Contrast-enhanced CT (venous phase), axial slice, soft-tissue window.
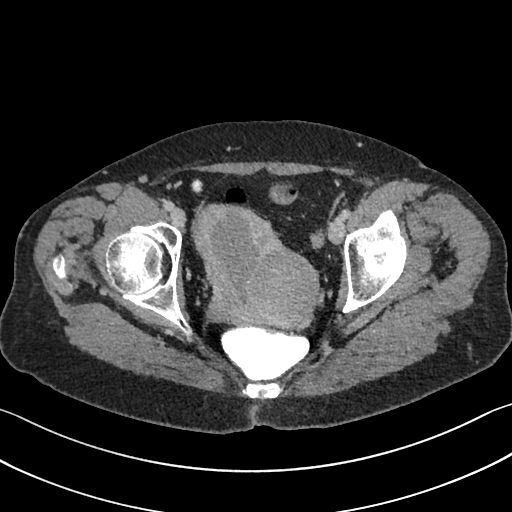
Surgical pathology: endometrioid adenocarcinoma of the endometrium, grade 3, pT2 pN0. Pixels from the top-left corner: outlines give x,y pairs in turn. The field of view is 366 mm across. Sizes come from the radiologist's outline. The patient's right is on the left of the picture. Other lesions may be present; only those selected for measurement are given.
[{"finding": "uterus with the tumor inside it", "details": "11.3 × 6.5 cm", "outline": "(213,204,235,205,249,210,268,221,281,243,309,262,317,276,318,296,311,321,306,328,286,329,252,324,232,316,215,290,193,240,192,224,198,211)"}]